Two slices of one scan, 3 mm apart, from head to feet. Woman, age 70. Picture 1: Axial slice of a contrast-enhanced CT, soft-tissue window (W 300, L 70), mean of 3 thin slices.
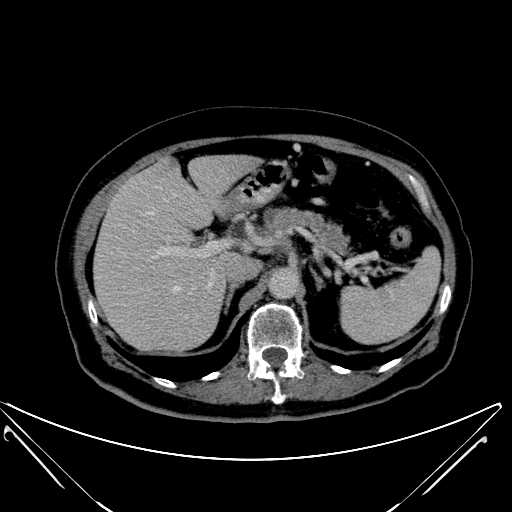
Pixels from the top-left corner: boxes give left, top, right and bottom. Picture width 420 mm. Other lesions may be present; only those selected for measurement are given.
Region outlined for the tumor in the pancreas: <box>264 208 277 220</box>.
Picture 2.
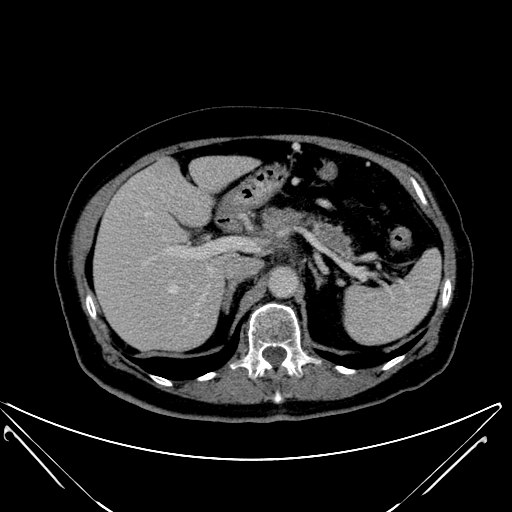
Region outlined for the tumor in the pancreas: <box>265 208 274 216</box>.